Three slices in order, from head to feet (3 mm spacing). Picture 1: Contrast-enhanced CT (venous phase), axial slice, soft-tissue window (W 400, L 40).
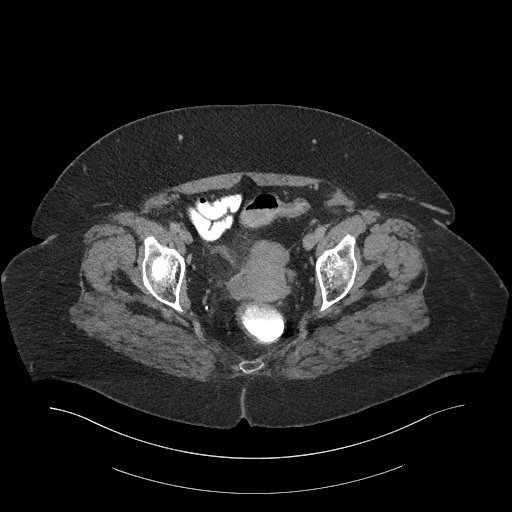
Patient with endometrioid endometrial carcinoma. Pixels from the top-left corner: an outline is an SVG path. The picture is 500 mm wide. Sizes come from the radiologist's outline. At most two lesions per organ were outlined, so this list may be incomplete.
The picture shows the uterus with the tumor inside it, 6.8 cm in long axis, about 55 HU; outline M259 241L275 242L287 252L288 257L283 268V276L288 289L287 294L279 299L238 297L231 291L232 282L246 273L249 253L254 244Z.
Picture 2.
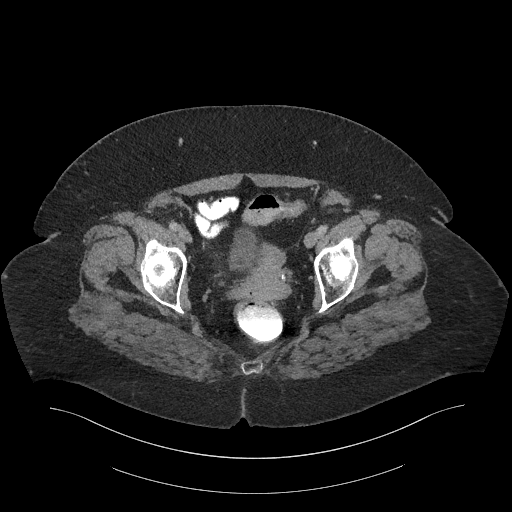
Uterus with the tumor inside it: 6.5 × 4.8 cm, about 50 HU; outline M269 243L283 251L284 261L278 276L290 291L287 297L261 300L234 297V291L247 279L254 267L261 244Z.
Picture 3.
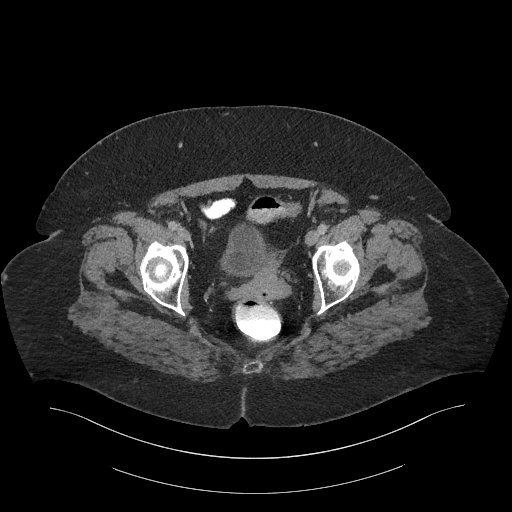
The uterus with the tumor inside it is seen (6.3 × 3.8 cm, mean 50 HU); outline M274 251L277 262L275 276L289 286L290 295L263 301L230 298L229 291L251 280L269 253Z.